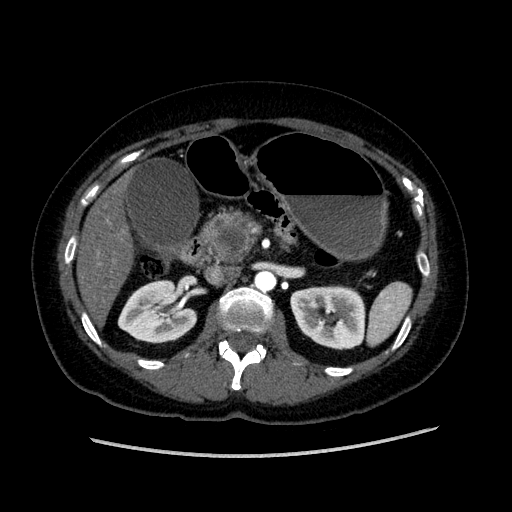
Contrast-enhanced CT, axial slice, soft-tissue window (W 450, L 110).
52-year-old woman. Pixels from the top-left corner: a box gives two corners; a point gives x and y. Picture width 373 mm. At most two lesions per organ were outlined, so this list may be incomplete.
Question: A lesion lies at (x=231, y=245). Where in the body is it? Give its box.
Answer: Mass in the head of the pancreas, 2.5 × 2.2 cm, about 45 HU; box x1=217 y1=222 x2=245 y2=254.
Pathology of the mass in the head of the pancreas: ductal adenocarcinoma of the pancreas.